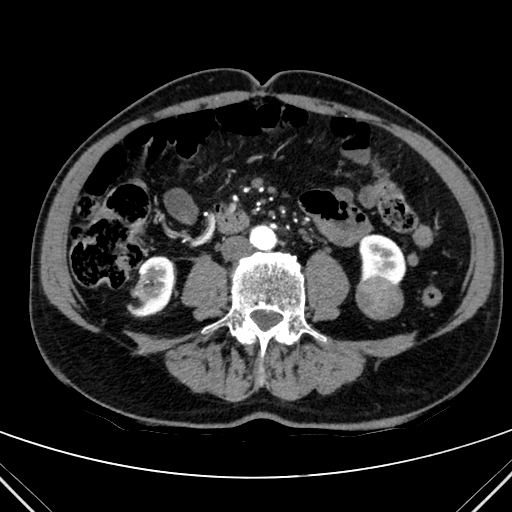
Picture 1: Contrast-enhanced CT (arterial phase), axial slice, soft-tissue window (W 350, L 50).
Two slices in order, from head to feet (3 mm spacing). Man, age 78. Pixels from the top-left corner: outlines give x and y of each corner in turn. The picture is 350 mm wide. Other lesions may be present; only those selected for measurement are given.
FINDINGS: Tumor in the left kidney: 3.4 cm in long axis; <outline>376 275 383 276 392 280 401 292 402 303 398 312 393 316 378 319 361 311 357 303 356 290 359 282 367 277</outline>.
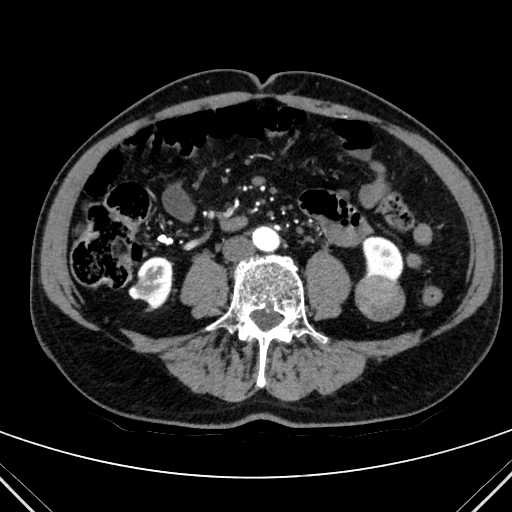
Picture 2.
FINDINGS: Tumor in the left kidney: 3.6 cm in long axis; <outline>371 274 381 274 394 279 404 296 401 312 385 320 372 319 364 315 358 307 355 297 356 286 361 278</outline>.
IMPRESSION: Pathology of the tumor in the left kidney: renal cell carcinoma of the clear cell type.